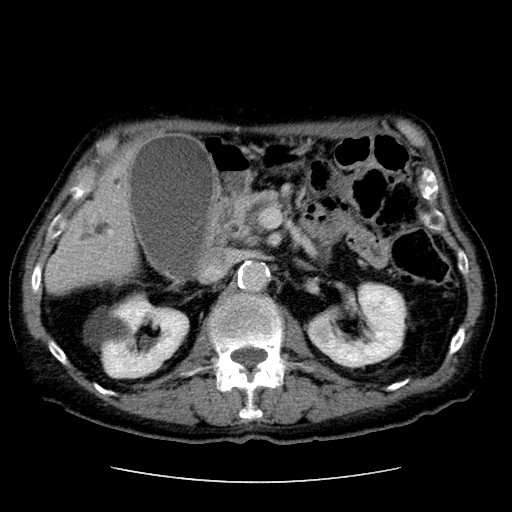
Venous-phase CT, axial slice, soft-tissue window.
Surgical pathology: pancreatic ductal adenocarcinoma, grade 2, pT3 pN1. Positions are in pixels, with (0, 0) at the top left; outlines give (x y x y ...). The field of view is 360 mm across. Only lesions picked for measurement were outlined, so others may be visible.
Selected for measurement:
- Mass in the head of the pancreas: 3.3 × 2.4 cm; outline (240 196 248 200 251 208 251 229 244 239 232 242 224 239 219 233 218 211 221 202 226 197)